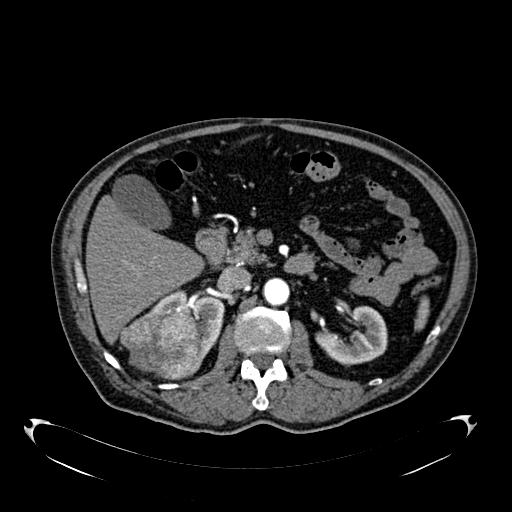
Picture 1: Axial slice of an arterial-phase CT, soft-tissue window (W 350, L 50), mean of 3 thin slices.
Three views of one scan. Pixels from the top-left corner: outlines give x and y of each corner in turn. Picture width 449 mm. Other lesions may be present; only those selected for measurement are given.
[{"finding": "mass in the right kidney", "details": "76 × 60 mm, averaging 65 HU", "outline": "<outline>172 311 187 315 193 319 196 326 200 364 192 375 178 379 163 378 129 364 129 353 120 339 121 332 133 320 150 313</outline>"}]
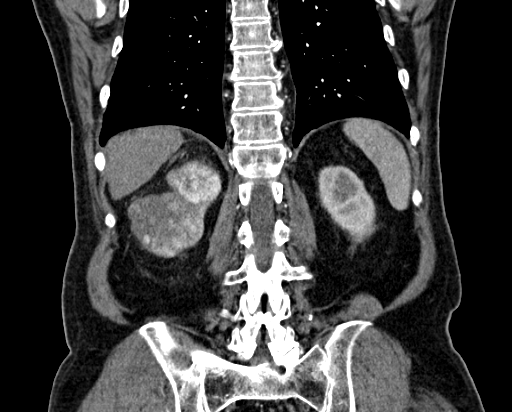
Picture 2: Coronal reformat of a contrast-enhanced CT (arterial phase), soft-tissue window (W 350, L 50).
[{"finding": "mass in the right kidney", "details": "69 × 58 mm, averaging 55 HU", "outline": "<outline>168 191 179 195 197 212 203 229 200 238 174 256 163 257 154 255 136 239 131 231 127 211 130 204 141 197</outline>"}, {"finding": "right renal mass", "details": "50 × 39 mm, mean 105 HU", "outline": "<outline>188 160 203 160 215 167 221 186 212 201 191 203 170 187 166 175</outline>"}]
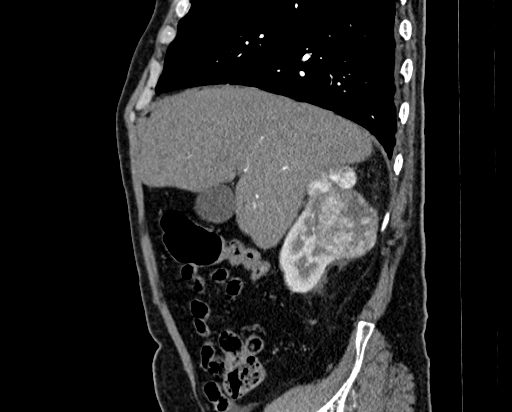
Picture 3: Sagittal reformat of an arterial-phase CT, soft-tissue window (W 350, L 50).
[{"finding": "outer part of the right renal mass", "details": "46 × 23 mm", "outline": "<outline>342 164 351 168 356 175 356 182 352 187 329 187 330 190 311 195 308 194 308 187 318 177 320 168</outline>"}, {"finding": "mass in the right kidney", "details": "69 × 58 mm, about 70 HU", "outline": "<outline>334 188 351 189 373 205 378 219 374 243 364 255 340 259 315 241 311 231 315 224 307 203 315 195 330 192</outline>"}]
Whole mass in the right kidney: 78 × 60 × 64 mm (long axis, short axis, height); volume about 140 mL.
The right renal mass proved to be clear cell renal cell carcinoma.